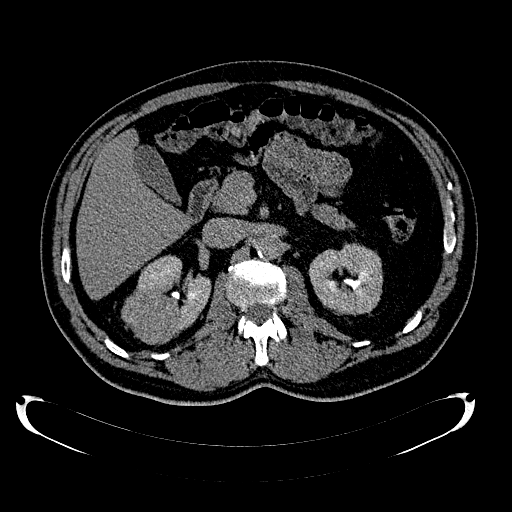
Picture 1: Axial slice of a delayed-phase CT, soft-tissue window.
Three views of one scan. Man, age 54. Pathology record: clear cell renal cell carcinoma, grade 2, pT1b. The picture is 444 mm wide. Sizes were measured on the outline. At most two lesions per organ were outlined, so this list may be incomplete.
FINDINGS: A right renal mass is seen (5.5 cm in long axis).
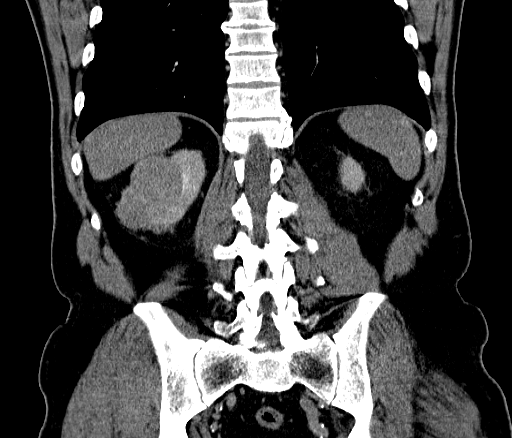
Picture 2: Delayed-phase CT, coronal reformat, soft-tissue window (W 300, L 70).
FINDINGS: Right renal mass: 7.2 × 4.9 cm.
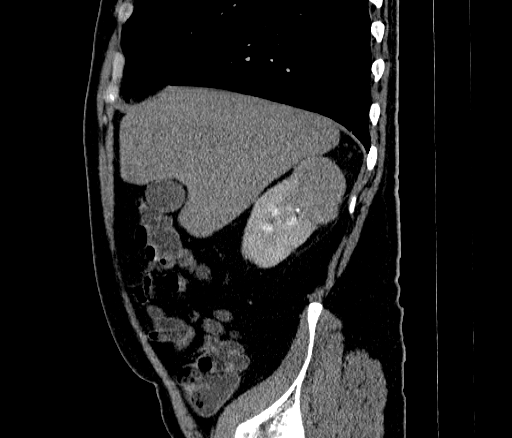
Picture 3: Sagittal reformat of a delayed-phase CT, soft-tissue window.
FINDINGS: A right renal mass is seen (6.4 × 4.7 cm).
Whole right renal mass: 5.8 × 4.5 × 6.6 cm (long axis, short axis, height); volume about 84 mL.